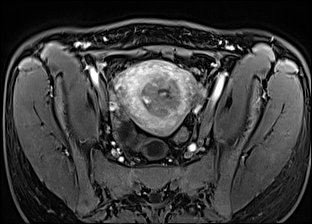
Picture 1: Post-contrast fat-suppressed T1-weighted MRI, oblique axial slice.
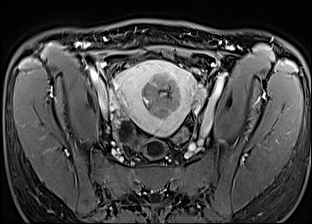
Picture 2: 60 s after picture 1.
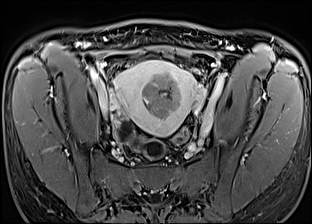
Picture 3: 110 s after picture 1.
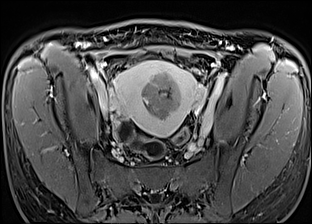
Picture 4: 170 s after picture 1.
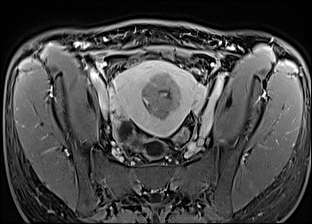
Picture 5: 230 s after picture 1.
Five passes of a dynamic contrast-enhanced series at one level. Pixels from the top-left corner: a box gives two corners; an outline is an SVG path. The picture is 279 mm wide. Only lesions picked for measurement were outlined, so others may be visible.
- Outer part of the right iliac lymph node: 5 × 4 mm; box x1=105 y1=129 x2=109 y2=133
- Uterus (wall and tumor together): 75 mm in long axis; outline M144 62H168L192 75L197 85L196 96L189 111L177 128L165 137L143 130L125 112L116 96L114 79L119 74Z
Pathology of the tumor in the uterus: endometrial carcinoma, endometrioid type.